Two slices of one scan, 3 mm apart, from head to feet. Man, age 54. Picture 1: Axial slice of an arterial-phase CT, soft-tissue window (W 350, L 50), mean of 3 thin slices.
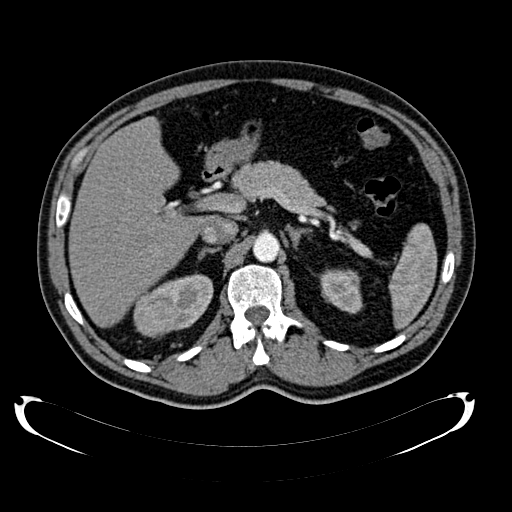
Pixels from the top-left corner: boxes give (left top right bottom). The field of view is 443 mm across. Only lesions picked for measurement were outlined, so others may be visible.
Tumor in the right kidney: 44 × 38 mm, mean 75 HU; box (134 290 179 335).
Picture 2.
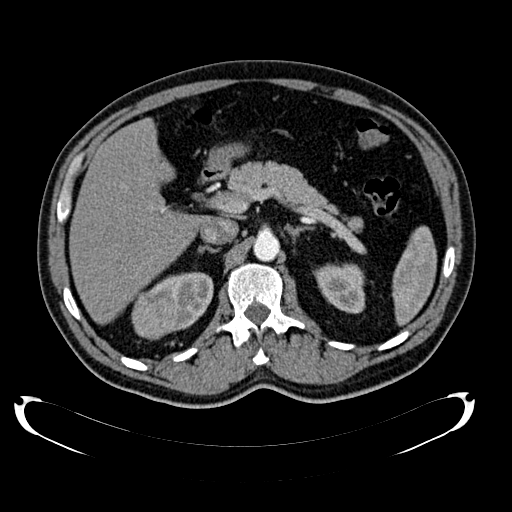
A tumor in the right kidney is seen (48 mm in long axis, averaging 75 HU); box (132 287 181 338).
Pathology of the tumor in the right kidney: clear cell renal cell carcinoma.